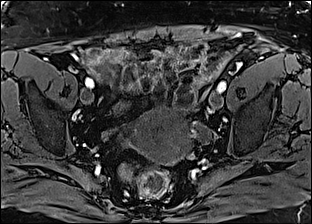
Picture 1: Post-contrast fat-suppressed T1-weighted MRI, axial slice.
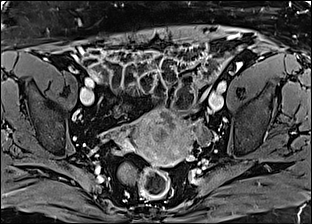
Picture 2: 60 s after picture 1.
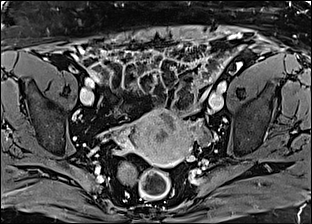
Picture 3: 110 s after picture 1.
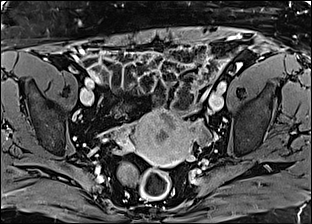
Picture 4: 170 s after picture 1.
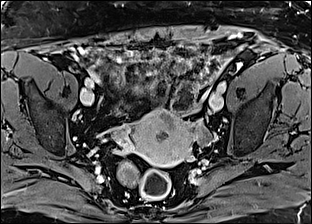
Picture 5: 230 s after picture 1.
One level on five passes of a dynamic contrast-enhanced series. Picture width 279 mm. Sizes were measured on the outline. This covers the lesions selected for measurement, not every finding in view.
FINDINGS: The picture shows the tumor-bearing uterus, 5.4 × 5.2 cm.
Compared with picture 1, the tumor-bearing uterus has a signal of 1.9× on picture 2, 2.1× on picture 3, 2.1× on picture 4 and 2.1× on picture 5.
IMPRESSION: The tumor in the uterus proved to be endometrioid endometrial carcinoma.